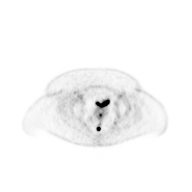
Axial slice of a PET, inverted gray scale from SUV 0 to 5.
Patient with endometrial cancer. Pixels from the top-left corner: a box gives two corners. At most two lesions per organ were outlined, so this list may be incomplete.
Measured lesion:
- Small part of the endometrial mass: box x1=99 y1=114 x2=101 y2=117